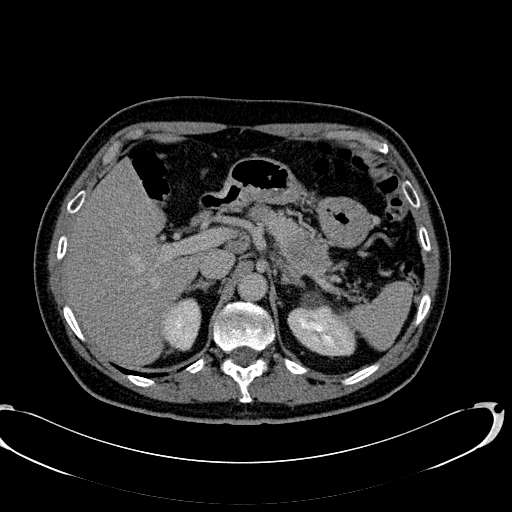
Picture 1: CT, axial slice, soft-tissue window (W 400, L 90).
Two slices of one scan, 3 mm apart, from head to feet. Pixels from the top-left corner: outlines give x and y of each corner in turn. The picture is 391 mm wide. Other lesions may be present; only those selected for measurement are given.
FINDINGS: A pancreatic mass is seen (38 mm in long axis); <outline>294 235 313 236 323 241 328 258 327 270 325 273 293 275 287 271 286 248 290 236</outline>.
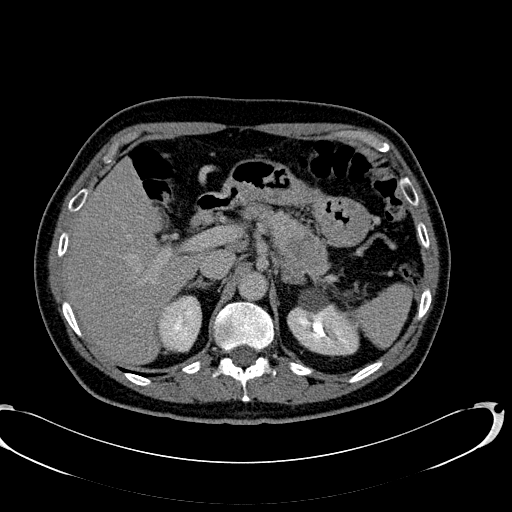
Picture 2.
FINDINGS: Pancreatic mass: 40 mm in long axis; <outline>301 233 320 239 324 247 327 272 321 274 289 273 286 268 284 252 287 238 293 234</outline>.
IMPRESSION: Pathology of the pancreatic mass: ductal adenocarcinoma of the pancreas.